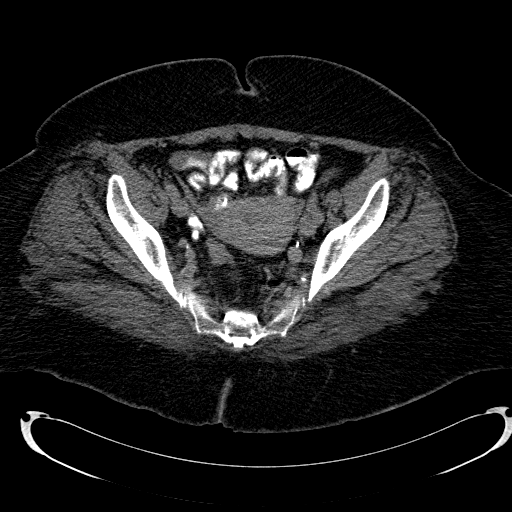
Picture 1: Axial slice of a CT, soft-tissue window (W 400, L 90).
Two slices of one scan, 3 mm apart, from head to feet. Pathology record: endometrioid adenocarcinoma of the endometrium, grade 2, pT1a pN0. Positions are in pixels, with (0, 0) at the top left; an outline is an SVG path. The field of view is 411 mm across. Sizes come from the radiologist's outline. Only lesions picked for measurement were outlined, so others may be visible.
The picture shows a tumor in the uterus, 27 × 13 mm, averaging 55 HU; outline M266 209L274 212L276 217L275 222L269 224L259 222L254 225H247L243 220V216L246 213L259 212Z.
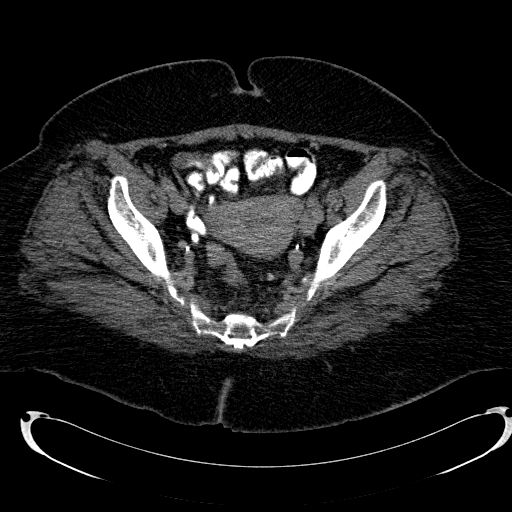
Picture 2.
Tumor in the uterus: 30 × 12 mm, averaging 50 HU; outline M268 213H272L276 214L278 218V225L271 227L257 226L252 228H247L242 224L241 221L242 217L246 215H253L255 217H260Z.